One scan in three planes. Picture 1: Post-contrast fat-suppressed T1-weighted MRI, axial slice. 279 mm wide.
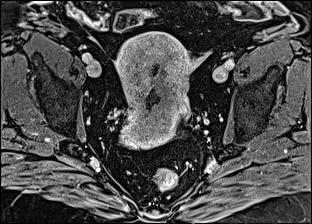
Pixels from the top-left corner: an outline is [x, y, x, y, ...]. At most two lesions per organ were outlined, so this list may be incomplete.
- Uterus with the tumor inside it: 11.0 × 6.9 cm; outline [164, 32, 180, 41, 190, 62, 188, 91, 180, 119, 172, 137, 161, 144, 144, 149, 122, 147, 118, 140, 121, 130, 129, 122, 129, 105, 117, 74, 118, 54, 127, 39, 135, 35]
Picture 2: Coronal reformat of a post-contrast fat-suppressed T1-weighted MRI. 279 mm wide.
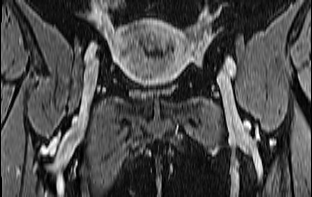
- Uterus with the tumor inside it: 8.1 × 6.0 cm; outline [158, 18, 176, 27, 196, 45, 190, 61, 175, 80, 166, 84, 141, 84, 131, 80, 112, 55, 106, 36, 114, 33, 118, 27, 134, 20]
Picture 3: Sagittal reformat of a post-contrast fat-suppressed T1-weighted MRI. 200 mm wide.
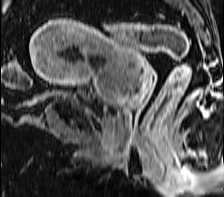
- Uterus with the tumor inside it: 12.0 cm in long axis; outline [54, 18, 72, 18, 94, 27, 107, 38, 116, 38, 114, 41, 117, 45, 135, 49, 151, 65, 157, 77, 154, 89, 145, 106, 140, 109, 126, 109, 120, 104, 109, 104, 99, 95, 93, 84, 51, 84, 36, 73, 32, 63, 29, 46, 33, 32]
Whole uterus with the tumor inside it: 11.3 × 6.9 × 8.2 cm (long axis, short axis, height); volume about 270 mL.
The tumor in the uterus proved to be endometrioid endometrial carcinoma.